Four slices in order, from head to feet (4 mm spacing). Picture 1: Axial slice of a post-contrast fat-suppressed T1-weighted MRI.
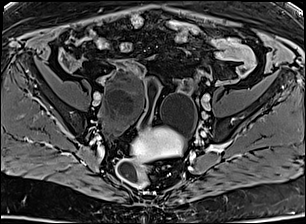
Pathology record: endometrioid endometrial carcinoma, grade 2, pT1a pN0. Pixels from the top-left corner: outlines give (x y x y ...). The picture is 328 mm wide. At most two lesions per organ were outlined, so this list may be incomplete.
[{"finding": "lesion in the right ovary", "details": "82 × 46 mm", "outline": "(123 67 140 79 143 88 143 106 136 120 117 139 110 141 104 137 102 131 100 109 104 91 103 84 105 78 115 68)"}, {"finding": "left ovarian lesion", "details": "51 × 39 mm", "outline": "(180 91 187 94 195 108 195 124 187 137 164 124 160 116 162 101 173 92)"}]
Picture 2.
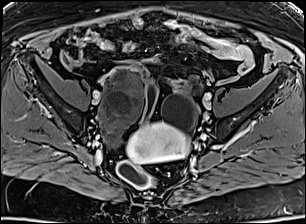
[{"finding": "lesion in the right ovary", "details": "88 × 46 mm", "outline": "(125 67 135 72 141 81 143 103 140 115 124 132 121 143 110 147 103 142 98 118 103 80 112 69)"}, {"finding": "endometrial mass (part 1 of 2)", "details": "27 × 22 mm", "outline": "(150 137 155 140 156 143 155 152 147 158 141 158 138 157 134 152 134 146 137 141 143 138)"}, {"finding": "endometrial mass (part 2 of 2)", "details": "29 × 21 mm", "outline": "(161 138 178 138 183 145 182 154 174 156 165 153 160 145)"}, {"finding": "left ovarian lesion (part 1 of 2)", "details": "46 × 40 mm", "outline": "(172 93 188 96 192 98 197 108 196 122 190 131 183 131 172 125 162 121 160 110 161 104 163 99)"}, {"finding": "left ovarian lesion (part 2 of 2)", "details": "23 × 13 mm", "outline": "(192 75 199 77 202 84 202 91 199 95 194 95 191 90 189 79)"}]
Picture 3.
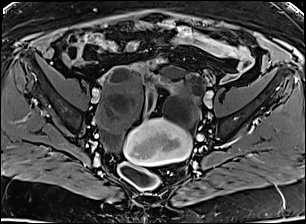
[{"finding": "lesion in the right ovary", "details": "92 mm in long axis", "outline": "(124 67 139 74 143 102 138 119 123 136 120 149 111 151 102 144 96 109 105 77 113 69)"}, {"finding": "endometrial mass", "details": "65 × 33 mm", "outline": "(156 127 165 127 178 133 185 141 184 152 176 156 165 155 148 161 139 161 127 154 131 141)"}, {"finding": "left ovarian lesion", "details": "72 × 49 mm", "outline": "(166 66 196 72 204 79 205 88 200 100 199 116 190 128 168 119 163 113 164 100 182 87 178 82 163 79 160 73)"}]
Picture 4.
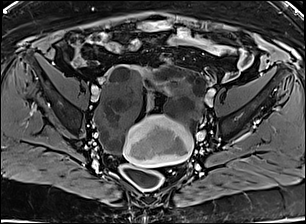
[{"finding": "lesion in the right ovary", "details": "95 × 48 mm", "outline": "(117 66 124 66 137 71 141 78 142 107 125 132 120 152 117 154 103 150 94 121 94 112 107 75)"}, {"finding": "endometrial mass", "details": "68 × 35 mm", "outline": "(157 124 166 125 181 134 189 146 189 153 182 157 159 156 144 162 133 161 127 152 130 143 141 137 148 127)"}, {"finding": "left ovarian lesion", "details": "71 mm in long axis", "outline": "(163 65 196 72 205 78 207 91 199 118 185 121 162 110 162 105 168 96 163 88 151 82 150 76 154 69)"}]